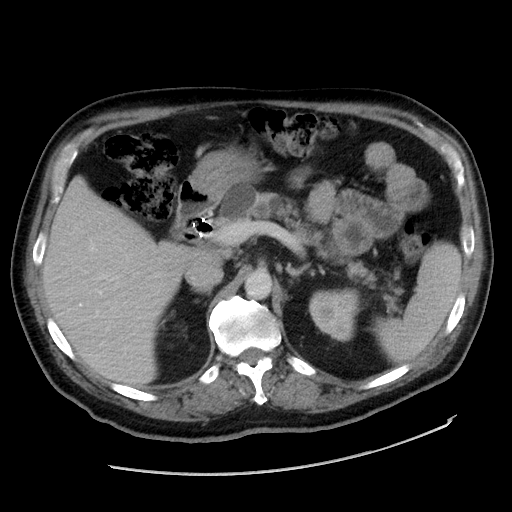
Picture 1: Contrast-enhanced CT, axial slice, soft-tissue window.
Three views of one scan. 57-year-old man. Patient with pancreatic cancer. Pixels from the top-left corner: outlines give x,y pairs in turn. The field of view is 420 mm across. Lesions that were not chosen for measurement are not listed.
- Mass in the pancreas: 36 × 22 mm; outline (243,186,254,188,256,193,255,200,245,215,233,220,226,220,221,217,220,207,229,192)
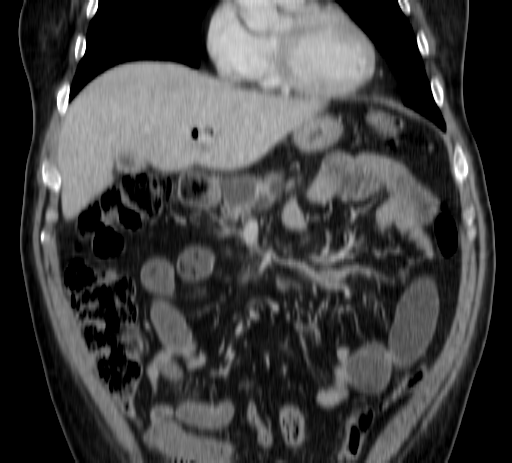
Picture 2: Coronal reformat of a contrast-enhanced CT, soft-tissue window (W 350, L 50).
- Mass in the pancreas: 33 × 27 mm; outline (227,174,254,174,250,178,254,184,255,189,253,192,254,197,249,198,243,203,226,203,224,199,225,193,223,184)
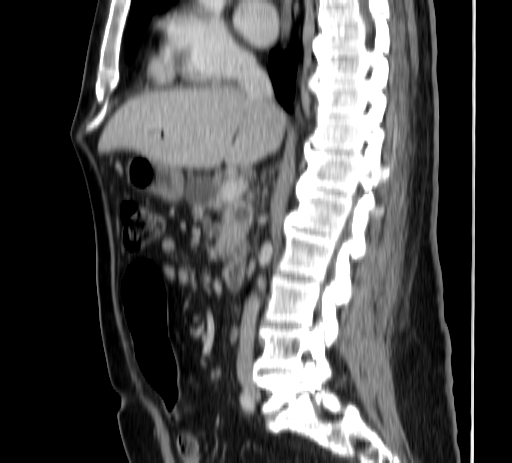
Picture 3: Sagittal reformat of a contrast-enhanced CT, soft-tissue window.
| Finding | Details | Position |
|---|---|---|
| Mass in the pancreas | 29 × 27 mm | outline (196,174,208,174,210,182,218,191,216,199,213,203,188,203,186,185,190,177) |
| Pancreatic lesion | 17 × 15 mm | outline (205,222,220,223,218,236,215,237,207,236,204,233,202,223) |
Over the whole scan the mass in the pancreas measures 36 × 22 × 25 mm (long axis, short axis, height), about 11 mL.